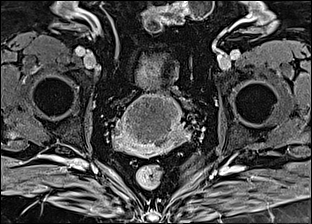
Picture 1: Axial slice of a post-contrast fat-suppressed T1-weighted MRI.
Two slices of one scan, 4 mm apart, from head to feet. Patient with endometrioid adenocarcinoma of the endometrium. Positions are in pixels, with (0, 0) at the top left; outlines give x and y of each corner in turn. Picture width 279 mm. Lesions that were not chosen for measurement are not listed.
The tumor-bearing uterus is seen (96 mm in long axis); <outline>160 53 166 66 164 90 179 106 188 139 170 150 151 157 116 150 112 138 114 127 127 106 145 92 135 82 134 77 139 59 144 54</outline>.
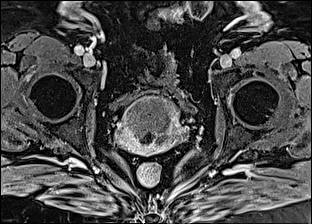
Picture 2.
The uterus is seen (65 × 55 mm); <outline>153 95 167 97 174 101 179 110 181 125 187 132 184 142 149 156 120 148 115 134 130 103</outline>.